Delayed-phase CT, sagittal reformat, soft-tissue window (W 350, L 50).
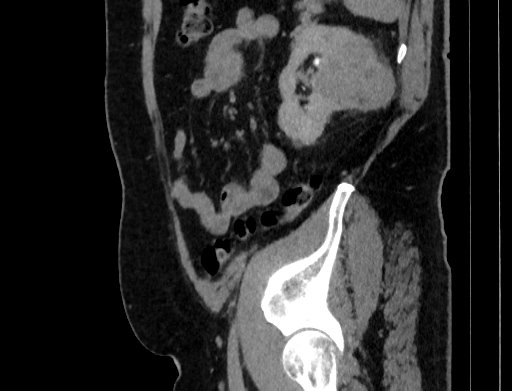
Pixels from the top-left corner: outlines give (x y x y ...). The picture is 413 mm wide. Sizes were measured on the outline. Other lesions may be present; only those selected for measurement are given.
Tumor in the left kidney: 84 mm in long axis; outline (352 36 366 37 373 43 382 63 390 69 394 80 393 93 388 103 376 109 327 109 314 105 312 83 317 70 312 59 299 58 298 52 328 40).
Tissue diagnosis of the tumor in the left kidney: clear cell RCC.